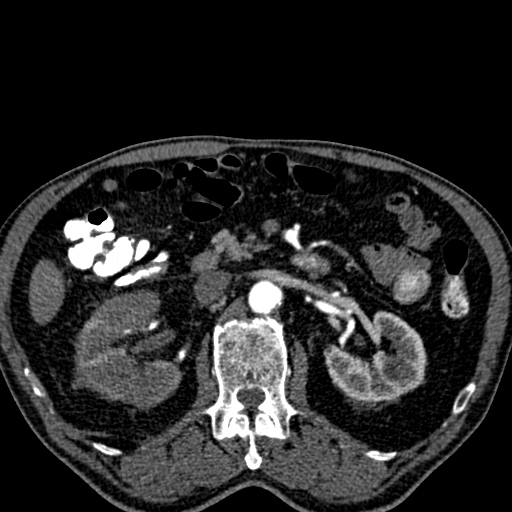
Picture 1: Axial slice of a contrast-enhanced CT (arterial phase), soft-tissue window (W 450, L 110).
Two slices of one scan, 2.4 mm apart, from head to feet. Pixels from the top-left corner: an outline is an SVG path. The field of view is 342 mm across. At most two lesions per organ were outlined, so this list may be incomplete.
FINDINGS: Region outlined for the tumor in the right kidney: 79 mm in long axis, averaging 55 HU; outline M151 290L158 302L155 319L146 328L125 336L116 347L128 351L138 361L173 362L180 369V378L166 399L139 406L114 399L90 387L78 374L75 354L85 325L105 298L122 292Z.
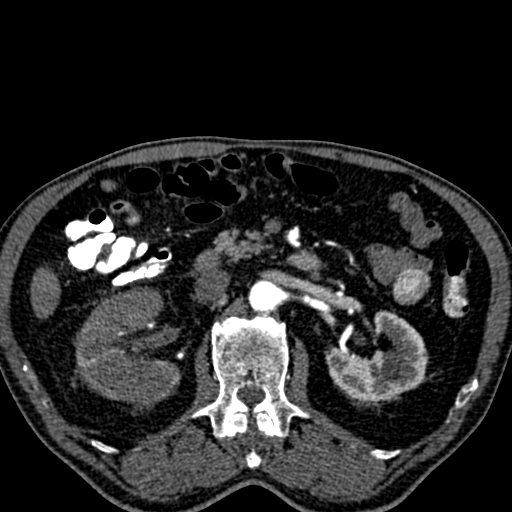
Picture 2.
FINDINGS: The picture shows the region outlined for the tumor in the right kidney, 81 mm in long axis, mean 55 HU; outline M136 289H155L161 292L164 301L163 310L153 322L123 336V348L136 357L168 362L179 373L176 390L168 398L153 403L117 401L93 392L84 381L77 359L78 335L94 308L112 296Z.
IMPRESSION: The tumor in the right kidney proved to be clear cell RCC.